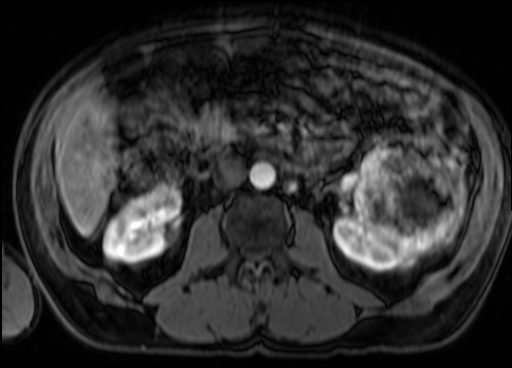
Picture 1: Post-contrast fat-suppressed T1-weighted MRI, axial slice.
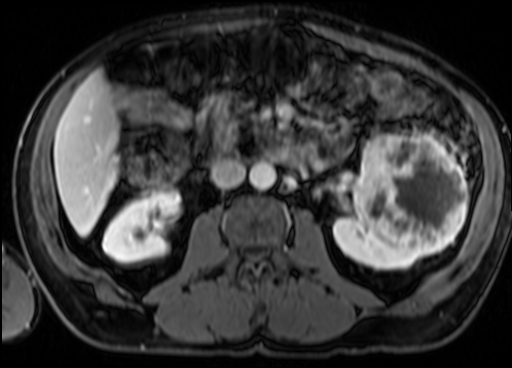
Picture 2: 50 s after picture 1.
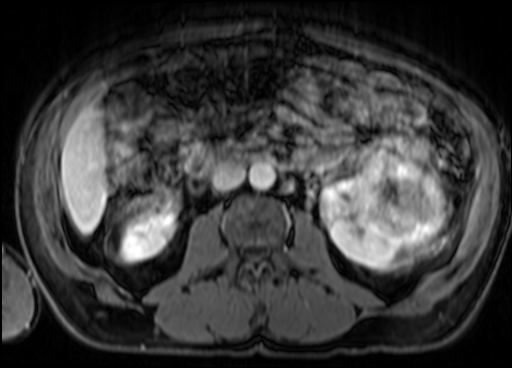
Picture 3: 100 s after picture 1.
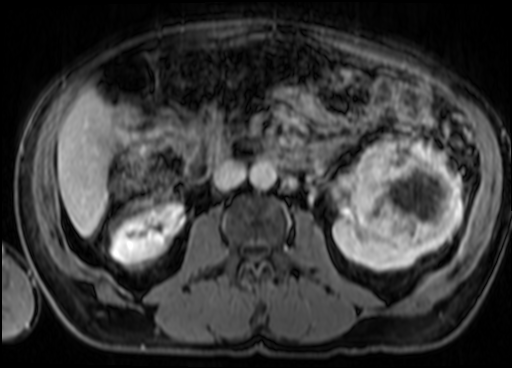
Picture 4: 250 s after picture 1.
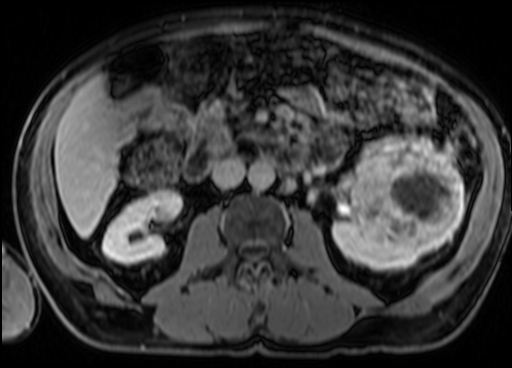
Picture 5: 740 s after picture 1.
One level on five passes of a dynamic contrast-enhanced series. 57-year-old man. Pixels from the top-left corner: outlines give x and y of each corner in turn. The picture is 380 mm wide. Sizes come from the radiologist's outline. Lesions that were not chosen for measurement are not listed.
FINDINGS: Tumor in the left kidney: 9.3 × 8.0 cm; <outline>385 135 412 137 435 146 450 161 463 186 464 210 458 228 448 240 431 247 411 248 385 244 366 230 360 219 357 201 359 159 372 140</outline>.
IMPRESSION: Pathology of the tumor in the left kidney: renal cell carcinoma of the clear cell type.